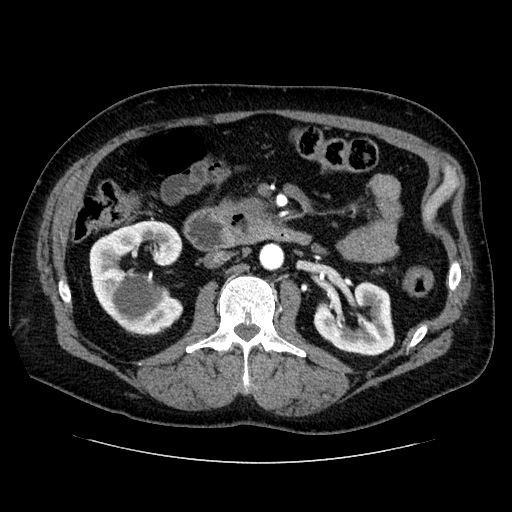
Picture 1: Contrast-enhanced CT (arterial phase), axial slice, soft-tissue window (W 350, L 50).
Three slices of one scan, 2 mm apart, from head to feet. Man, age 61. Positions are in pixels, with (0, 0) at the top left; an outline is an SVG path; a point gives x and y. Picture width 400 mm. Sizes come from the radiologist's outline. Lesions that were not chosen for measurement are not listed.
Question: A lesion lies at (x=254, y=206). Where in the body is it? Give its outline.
Answer: Pancreatic head mass, 34 × 20 mm; outline M249 197H258L265 204L264 215L261 219L256 221L248 219L242 210H238L232 214H227L224 213L223 209V206L227 203Z.
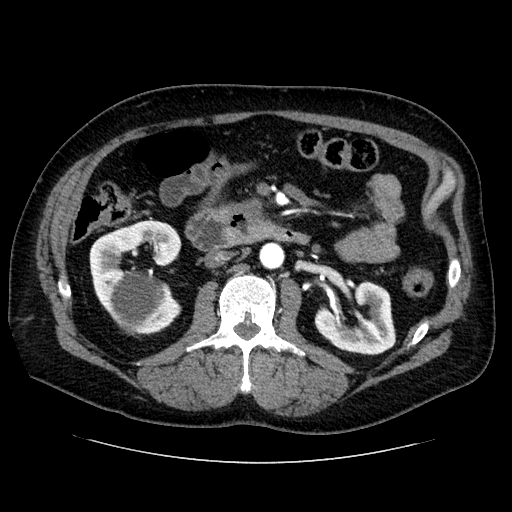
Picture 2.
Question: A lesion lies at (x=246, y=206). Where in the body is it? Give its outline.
Answer: Edge of the pancreatic head mass, 21 × 16 mm; outline M250 198L257 199L262 205L263 213L257 217H248L238 211L239 203Z.
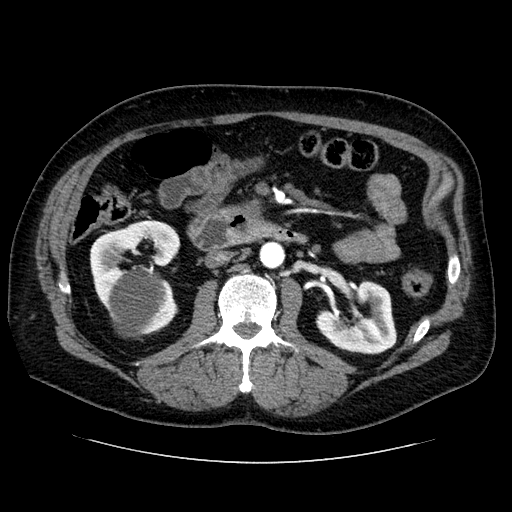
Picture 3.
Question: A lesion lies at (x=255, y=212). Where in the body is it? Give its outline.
Answer: Edge of the pancreatic head mass, 15 × 14 mm; outline M251 199L258 200L262 206L261 212L257 216H249L245 211V203Z.
The pancreatic head mass proved to be pancreatic ductal adenocarcinoma.